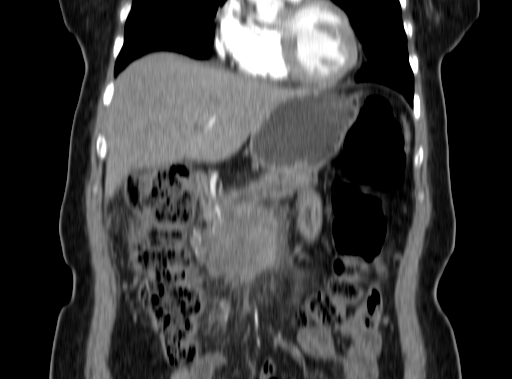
Contrast-enhanced CT, coronal reformat, soft-tissue window (W 350, L 50).
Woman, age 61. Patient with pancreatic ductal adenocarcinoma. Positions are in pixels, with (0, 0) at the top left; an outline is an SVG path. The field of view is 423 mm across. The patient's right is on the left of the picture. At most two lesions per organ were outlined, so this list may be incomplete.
Measured lesion:
- Pancreatic head mass: 7.6 × 7.2 cm, mean 50 HU; outline M216 201H261L260 203L265 204L249 206L273 207L272 210L282 238V246L275 251L278 263L276 267L254 273H210L208 264L214 246L211 229Z